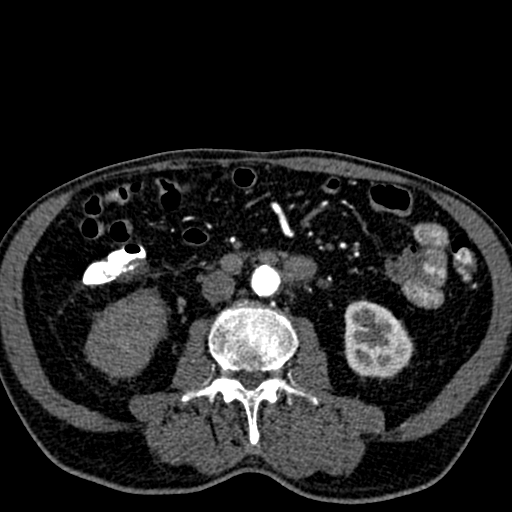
Picture 1: Axial slice of an arterial-phase CT, soft-tissue window (W 450, L 110).
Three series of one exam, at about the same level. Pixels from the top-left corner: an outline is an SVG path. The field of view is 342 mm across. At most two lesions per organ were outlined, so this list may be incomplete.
Outlined region in the right kidney: 67 mm in long axis, mean 65 HU; outline M150 288L157 289L166 322L146 364L136 373L125 377L111 376L91 366L85 357V344L99 315L130 294Z. Para-aortic lymph node: 18 mm in short axis, averaging 65 HU; outline M305 255L315 259L316 269L311 276L301 280H294L285 273L283 268L284 263L292 256Z.
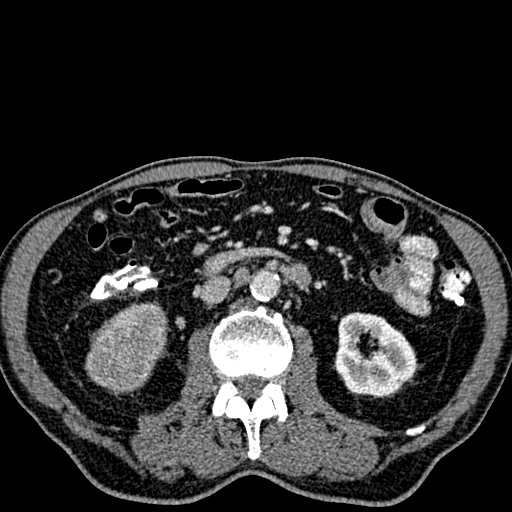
Picture 2: Axial slice of a contrast-enhanced CT (venous phase), soft-tissue window (W 360, L 60).
Outlined region in the right kidney: 67 mm in long axis, averaging 90 HU; outline M147 302L157 304L165 316L166 337L148 378L140 385L124 390L105 388L95 383L89 376L86 359L89 347L101 326L116 313L133 305Z.
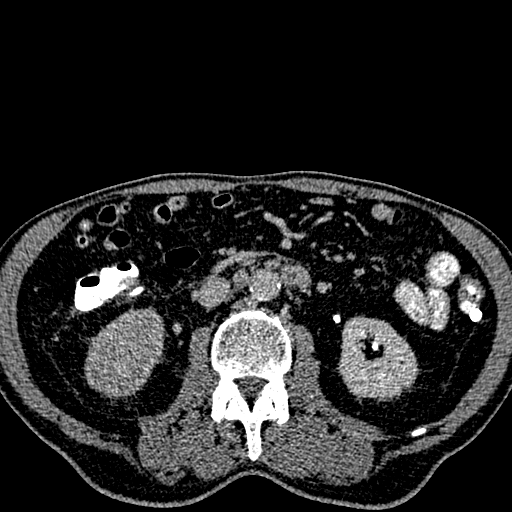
Picture 3: Axial slice of a contrast-enhanced CT (delayed phase), soft-tissue window (W 300, L 70).
Outlined region in the right kidney: 66 mm in long axis, about 80 HU; outline M131 311H154L161 319L164 341L159 360L146 381L134 393L127 395H109L92 388L84 374V360L91 342L102 328Z.
Mean attenuation of the outlined region in the right kidney: 65 HU on picture 1 (arterial phase), 90 HU on picture 2 (venous phase) and 80 HU on picture 3 (delayed phase).
Pathology of the tumor in the right kidney: clear cell RCC.